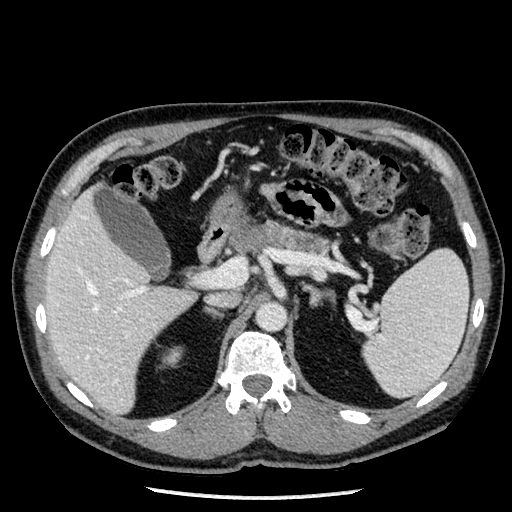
Picture 1: Venous-phase CT, axial slice, soft-tissue window (W 350, L 50).
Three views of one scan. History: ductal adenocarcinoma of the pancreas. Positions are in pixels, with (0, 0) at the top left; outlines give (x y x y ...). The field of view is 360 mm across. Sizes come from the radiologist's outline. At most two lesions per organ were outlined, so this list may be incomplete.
FINDINGS: The region outlined as the pancreatic duct is seen; outline (243 221 252 226 266 224 278 229 296 229 314 233 322 237 325 245 322 252 316 254 276 247 244 251 229 244 228 234 234 222).
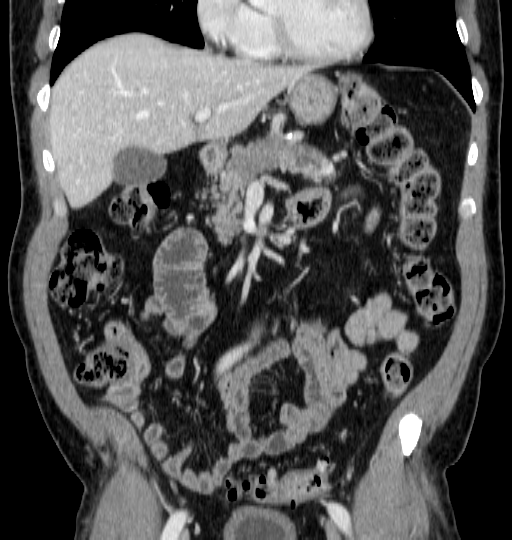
Picture 2: Coronal reformat of a venous-phase CT, soft-tissue window (W 350, L 50).
FINDINGS: The region outlined as the pancreatic duct is seen; outline (269 134 280 134 290 141 316 148 328 166 323 168 322 172 311 172 301 167 278 164 259 171 254 181 241 187 232 186 226 169 227 162 235 151).
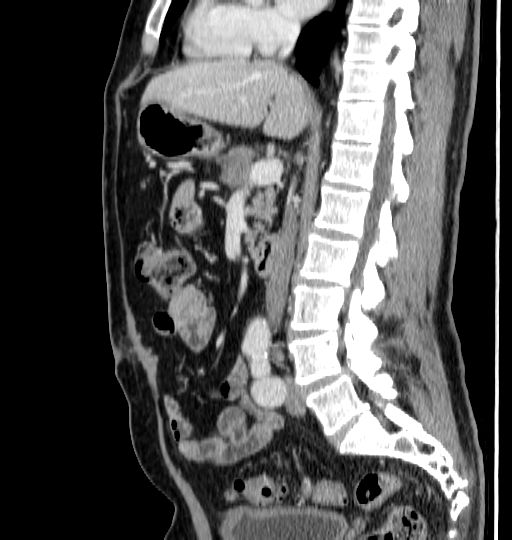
Picture 3: Contrast-enhanced CT (venous phase), sagittal reformat, soft-tissue window.
FINDINGS: Region outlined as the pancreatic duct: outline (237 145 244 145 252 157 249 178 239 186 232 187 221 181 220 177 222 171 221 166 217 163 222 161 231 148).